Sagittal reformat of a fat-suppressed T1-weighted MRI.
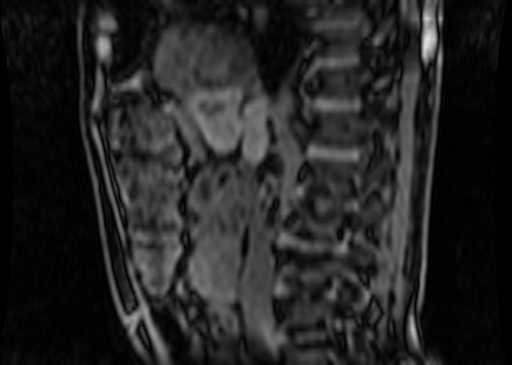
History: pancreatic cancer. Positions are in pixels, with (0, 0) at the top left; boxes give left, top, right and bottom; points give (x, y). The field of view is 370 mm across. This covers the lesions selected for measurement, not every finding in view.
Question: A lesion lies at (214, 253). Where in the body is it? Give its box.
Answer: Tumor in the pancreas, 4.8 × 3.7 cm; <box>192 232 240 293</box>.